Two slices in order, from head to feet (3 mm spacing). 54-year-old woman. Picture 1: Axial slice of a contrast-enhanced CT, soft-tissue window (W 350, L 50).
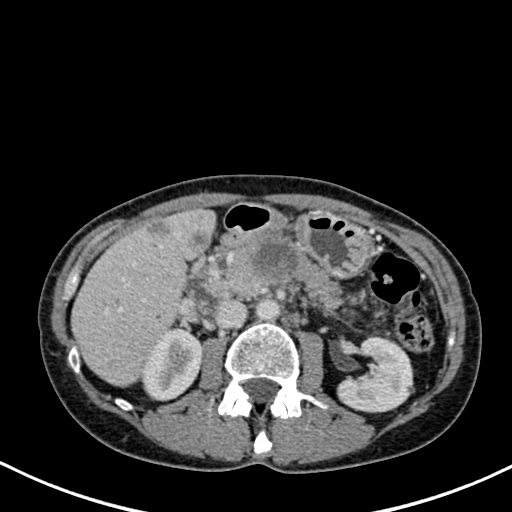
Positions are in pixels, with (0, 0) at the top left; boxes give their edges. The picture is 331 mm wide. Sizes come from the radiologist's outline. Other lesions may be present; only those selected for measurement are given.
FINDINGS: Tumor in the head of the pancreas: 3.4 × 2.9 cm, mean 35 HU; box (left=249, top=237, right=300, bottom=282).
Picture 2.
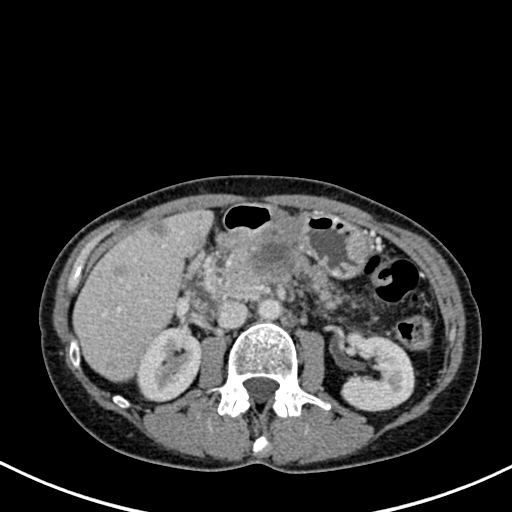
FINDINGS: The picture shows a tumor in the head of the pancreas, 3.3 cm in long axis, mean 40 HU; box (left=248, top=235, right=296, bottom=281).
IMPRESSION: Pathology of the tumor in the head of the pancreas: ductal adenocarcinoma of the pancreas.